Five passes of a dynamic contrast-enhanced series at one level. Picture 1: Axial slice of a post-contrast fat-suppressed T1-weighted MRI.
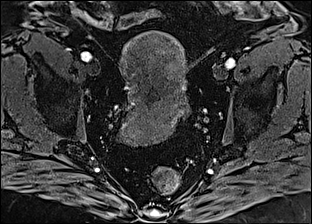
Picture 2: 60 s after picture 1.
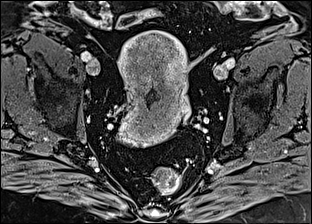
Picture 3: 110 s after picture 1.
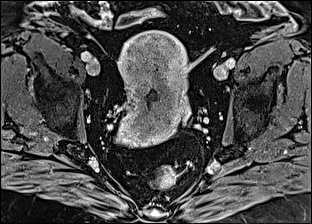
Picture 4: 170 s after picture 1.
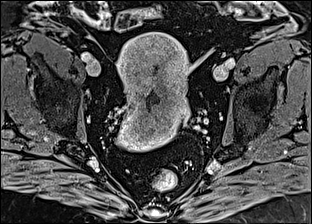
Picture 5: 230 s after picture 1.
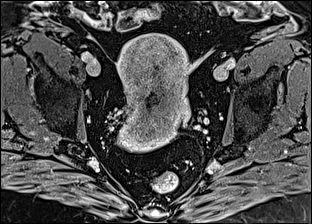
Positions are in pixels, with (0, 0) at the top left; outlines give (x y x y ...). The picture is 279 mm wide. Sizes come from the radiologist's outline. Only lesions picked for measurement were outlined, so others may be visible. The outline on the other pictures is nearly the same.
Uterus with the tumor inside it: 10.9 × 6.6 cm; outline (147 34 160 34 179 43 187 58 187 85 182 119 174 137 166 144 149 152 129 151 118 145 117 140 118 132 126 120 127 101 117 72 118 57 122 48 134 39).
Compared with picture 1, the uterus with the tumor inside it has a signal of 1.6× on picture 2, 1.6× on picture 3, 1.6× on picture 4 and 1.6× on picture 5.
The tumor in the uterus proved to be endometrial carcinoma, endometrioid type.